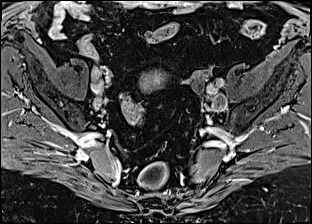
Picture 1: Post-contrast fat-suppressed T1-weighted MRI, axial slice. 279 mm wide.
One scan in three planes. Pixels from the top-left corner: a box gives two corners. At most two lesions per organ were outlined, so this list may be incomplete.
FINDINGS:
1. The picture shows the edge of the uterus, 31 × 20 mm; box x1=140 y1=68 x2=173 y2=92.
2. Left iliac lymph node: 18 × 13 mm; box x1=211 y1=93 x2=226 y2=111.
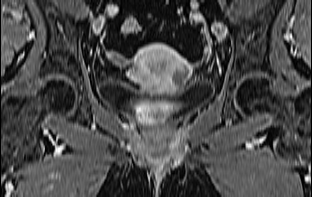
Picture 2: Post-contrast fat-suppressed T1-weighted MRI, coronal reformat. 279 mm wide.
FINDINGS:
1. The picture shows the tumor-bearing uterus, 58 mm in long axis; box x1=128 y1=43 x2=191 y2=93.
2. The picture shows a left iliac lymph node, 18 × 13 mm; box x1=211 y1=20 x2=226 y2=37.
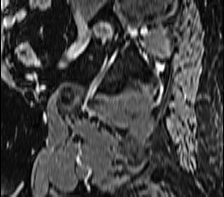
Picture 3: Sagittal reformat of a post-contrast fat-suppressed T1-weighted MRI. 200 mm wide.
FINDINGS: The picture shows a left iliac lymph node, 17 mm in short axis; box x1=93 y1=20 x2=112 y2=37.
In three dimensions the left iliac lymph node is 18 × 14 mm across and 16 mm from top to bottom, with a volume near 2.2 mL.
IMPRESSION: Tissue diagnosis of the tumor in the uterus: endometrioid adenocarcinoma of the endometrium.